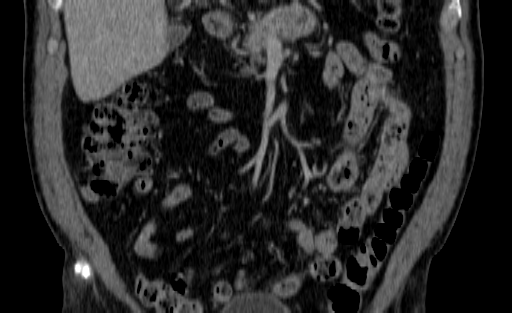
Coronal reformat of a CT, soft-tissue window (W 450, L 110).
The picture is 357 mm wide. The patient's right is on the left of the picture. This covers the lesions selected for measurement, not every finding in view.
- Outlined region in the pancreas: 33 × 26 mm, about 75 HU